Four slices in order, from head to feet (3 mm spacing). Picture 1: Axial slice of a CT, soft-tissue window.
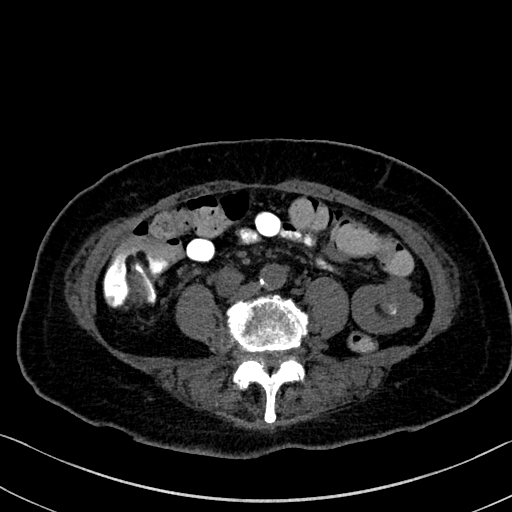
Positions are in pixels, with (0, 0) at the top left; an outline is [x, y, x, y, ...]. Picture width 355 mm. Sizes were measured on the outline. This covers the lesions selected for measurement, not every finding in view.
FINDINGS: A right retroperitoneal lymph node is seen (22 × 17 mm); outline [226, 267, 235, 268, 241, 274, 241, 279, 238, 286, 230, 296, 224, 296, 219, 294, 215, 287, 215, 280, 218, 273].
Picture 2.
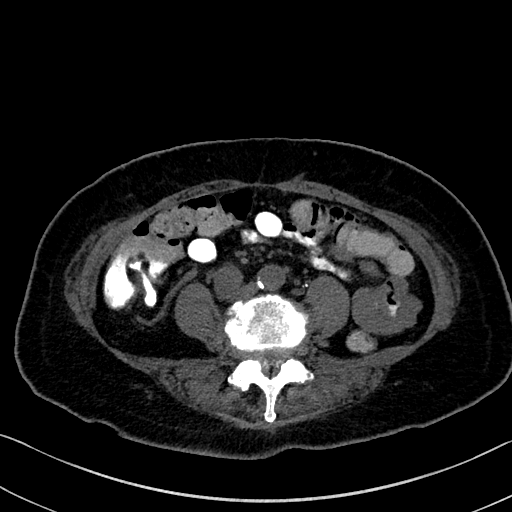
FINDINGS: The picture shows a right retroperitoneal lymph node, 28 × 19 mm; outline [228, 262, 240, 269, 243, 277, 241, 284, 232, 296, 227, 299, 220, 300, 215, 295, 214, 280, 216, 273, 222, 265].
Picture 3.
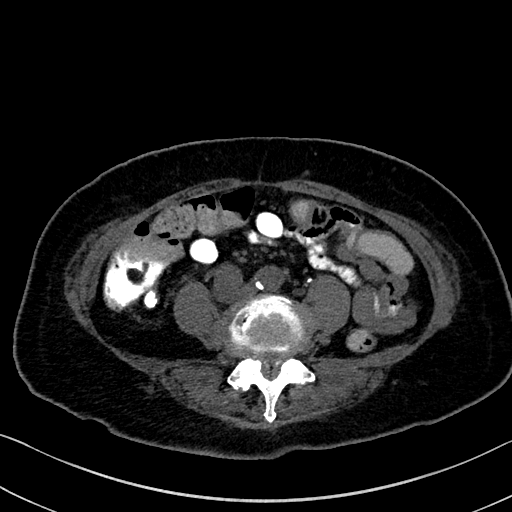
FINDINGS: Right retroperitoneal lymph node: 21 mm in short axis; outline [231, 261, 239, 268, 242, 274, 243, 283, 239, 292, 230, 301, 227, 302, 217, 302, 214, 295, 215, 272, 220, 262].
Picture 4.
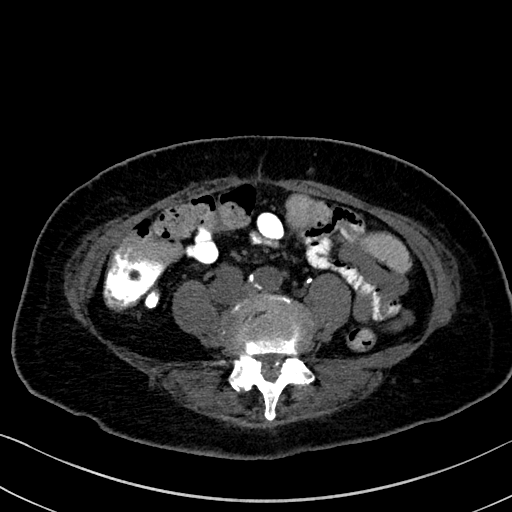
FINDINGS: A right retroperitoneal lymph node is seen (29 × 22 mm); outline [223, 264, 230, 264, 239, 268, 243, 275, 243, 284, 234, 301, 230, 304, 222, 304, 212, 299, 208, 291, 208, 286, 214, 280, 216, 273].